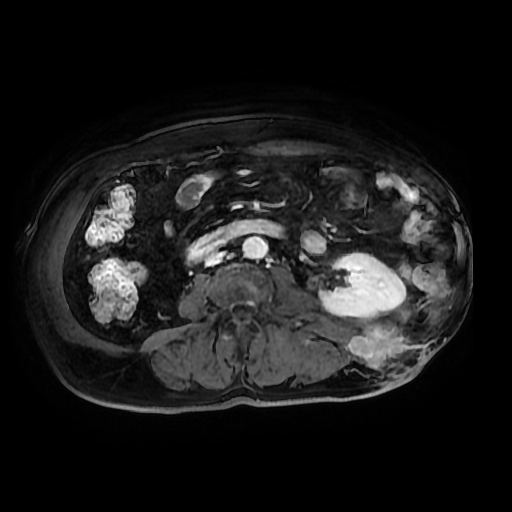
Axial slice of a post-contrast fat-suppressed T1-weighted MRI.
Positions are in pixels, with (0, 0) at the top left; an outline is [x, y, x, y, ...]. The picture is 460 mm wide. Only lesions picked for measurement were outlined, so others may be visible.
The picture shows the outer part of the mass in the left kidney, 1.4 × 1.1 cm; outline [357, 273, 362, 276, 363, 281, 360, 284, 352, 284, 348, 281, 348, 277, 350, 274]. Mass in the posterior abdominal wall: 4.9 × 3.6 cm; outline [382, 329, 387, 331, 390, 338, 400, 339, 403, 346, 401, 352, 387, 355, 379, 368, 373, 368, 367, 366, 363, 357, 350, 351, 349, 342, 352, 337, 366, 337, 372, 330].